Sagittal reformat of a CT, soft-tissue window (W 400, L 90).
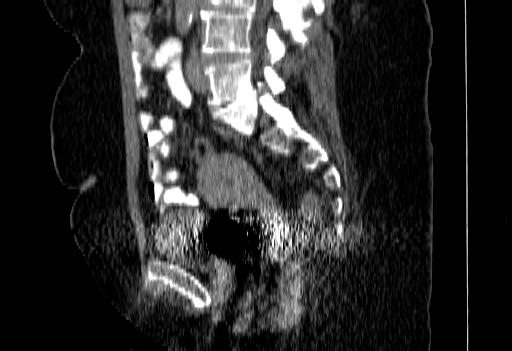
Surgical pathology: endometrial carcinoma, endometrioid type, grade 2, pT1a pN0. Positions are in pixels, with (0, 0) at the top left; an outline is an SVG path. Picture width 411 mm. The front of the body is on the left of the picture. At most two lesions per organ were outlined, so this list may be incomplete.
- Tumor in the uterus: 21 × 7 mm, averaging 40 HU; outline M221 172L227 178L235 180V185H223V180L212 173Z